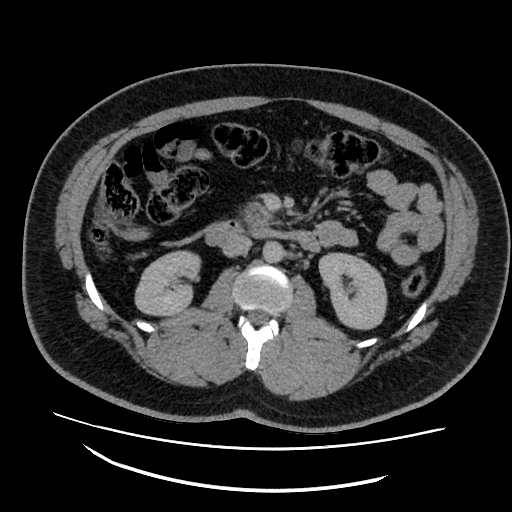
Picture 1: CT, axial slice, soft-tissue window (W 350, L 50).
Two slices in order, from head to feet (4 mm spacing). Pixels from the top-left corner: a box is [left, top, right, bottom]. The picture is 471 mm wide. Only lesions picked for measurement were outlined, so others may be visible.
The picture shows a mass in the head of the pancreas, 2.1 × 1.6 cm; box [244, 202, 265, 218].
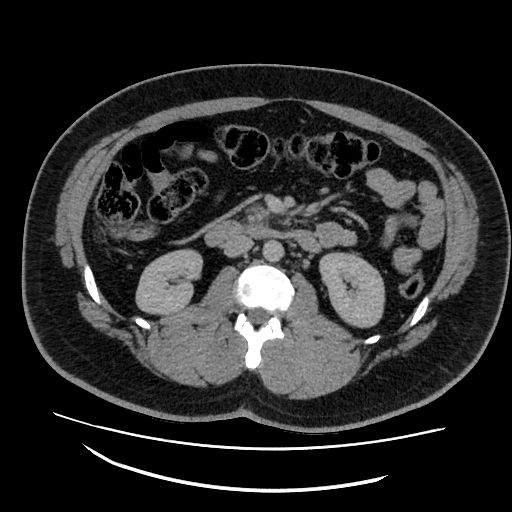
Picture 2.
Mass in the head of the pancreas: 1.8 × 1.0 cm; box [246, 205, 265, 215].
Pathology of the mass in the head of the pancreas: ductal adenocarcinoma of the pancreas.